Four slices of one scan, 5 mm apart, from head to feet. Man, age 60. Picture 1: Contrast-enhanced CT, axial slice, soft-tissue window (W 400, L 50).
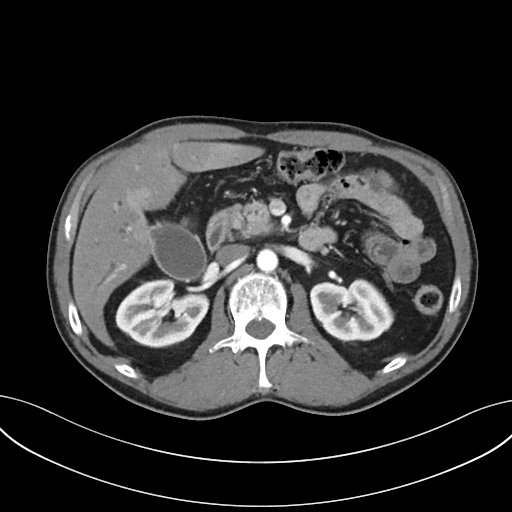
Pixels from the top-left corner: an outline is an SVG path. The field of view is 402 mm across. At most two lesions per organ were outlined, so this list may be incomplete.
- Mass in the head of the pancreas: 21 × 13 mm; outline M264 218L271 221L272 228L270 233L258 235L248 234V223L250 221Z
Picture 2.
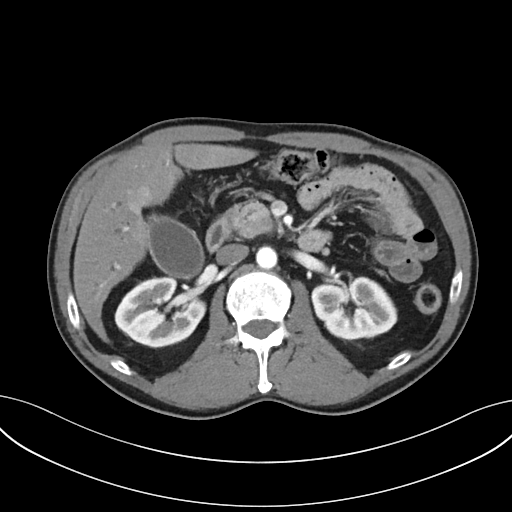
- Mass in the head of the pancreas: 24 mm in long axis; outline M268 215L271 218L273 227L270 232L260 231L246 235L245 226L249 218Z
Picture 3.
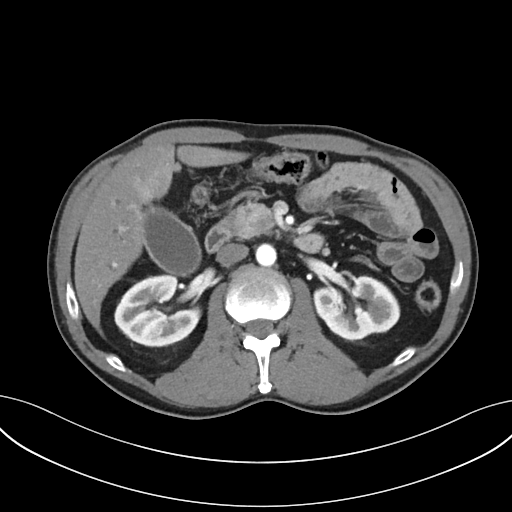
- Mass in the head of the pancreas: 21 × 15 mm; outline M258 213H271L274 221L272 226L264 228L257 234L254 229L249 227V222L254 214Z
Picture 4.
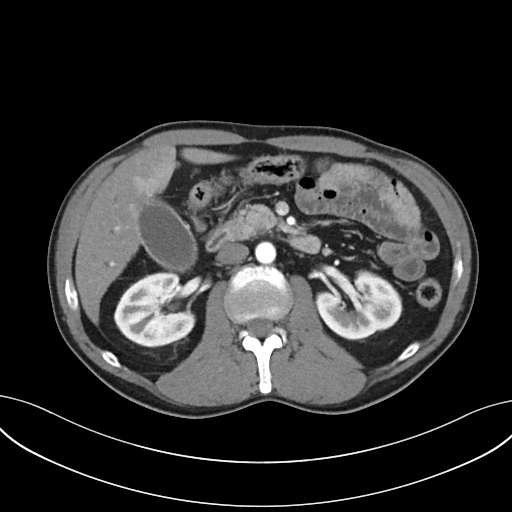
- Mass in the head of the pancreas: 13 × 11 mm; outline M256 219H261L265 224V231L261 234L254 232L252 228V223Z
The mass in the head of the pancreas proved to be pancreatic ductal adenocarcinoma.